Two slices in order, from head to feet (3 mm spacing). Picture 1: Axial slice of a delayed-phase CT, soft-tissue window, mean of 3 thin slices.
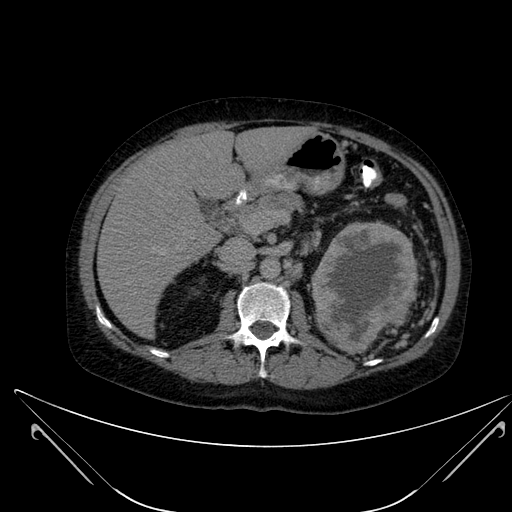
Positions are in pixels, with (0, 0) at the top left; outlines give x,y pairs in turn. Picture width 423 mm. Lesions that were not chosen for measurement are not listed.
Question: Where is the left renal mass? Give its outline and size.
Answer: Outline (357,222,383,223,395,228,412,246,416,269,415,297,402,323,383,326,363,350,343,350,334,346,317,325,312,278,330,243,344,227), 110 × 84 mm.
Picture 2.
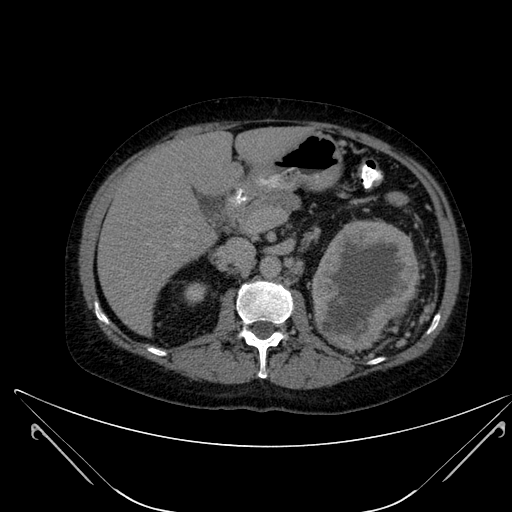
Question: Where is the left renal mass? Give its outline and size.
Answer: Outline (355,221,382,221,395,226,412,243,418,275,416,293,401,318,387,323,371,345,356,351,344,350,329,343,316,326,312,280,320,260,339,230), 112 × 84 mm.
Pathology of the left renal mass: clear cell renal cell carcinoma.